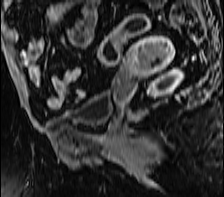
Sagittal reformat of a post-contrast fat-suppressed T1-weighted MRI.
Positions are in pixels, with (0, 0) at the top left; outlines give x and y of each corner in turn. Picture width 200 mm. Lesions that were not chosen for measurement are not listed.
Selected for measurement:
- Tumor in the uterus: 39 × 26 mm; <outline>147 40 162 40 167 43 171 51 165 62 151 71 134 71 136 67 132 60 138 45</outline>
The tumor in the uterus proved to be endometrioid adenocarcinoma of the endometrium.